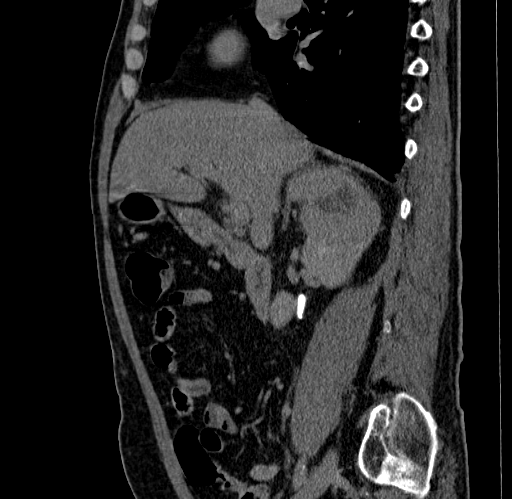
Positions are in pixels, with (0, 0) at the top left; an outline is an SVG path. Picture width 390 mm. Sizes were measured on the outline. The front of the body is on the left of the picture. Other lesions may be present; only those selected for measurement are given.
- Tumor in the right kidney: 7.7 × 6.5 cm, averaging 55 HU; outline M333 165L348 167L342 170L360 180L378 202L381 210L380 222L376 234L362 247L309 248V236L301 224L299 214L303 211L291 199L290 182L299 179L301 176L314 175Z
The tumor in the right kidney proved to be clear cell RCC.
Delayed-phase CT, sagittal reformat, soft-tissue window (W 450, L 110).